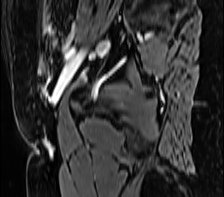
Sagittal reformat of a post-contrast fat-suppressed T1-weighted MRI.
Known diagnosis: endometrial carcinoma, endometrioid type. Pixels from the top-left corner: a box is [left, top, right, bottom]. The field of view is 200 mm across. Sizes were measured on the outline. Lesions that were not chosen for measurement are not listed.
Right pelvic lymph node: 1.1 cm in short axis; box [95, 40, 110, 57].